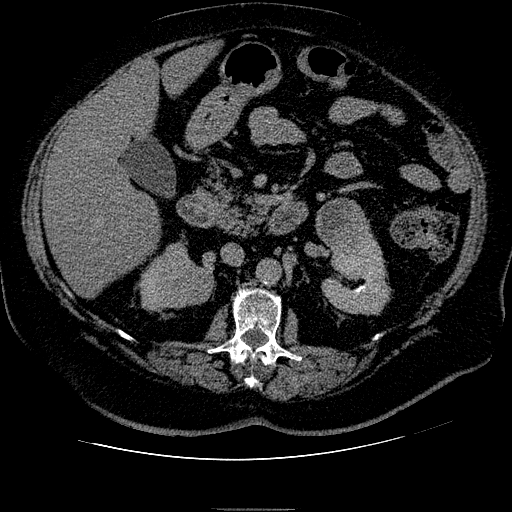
Axial slice of a contrast-enhanced CT (delayed phase), soft-tissue window (W 300, L 70).
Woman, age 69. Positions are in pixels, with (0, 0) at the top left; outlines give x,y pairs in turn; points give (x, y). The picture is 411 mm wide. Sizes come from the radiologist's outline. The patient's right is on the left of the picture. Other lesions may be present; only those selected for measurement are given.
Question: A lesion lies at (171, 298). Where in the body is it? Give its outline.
Answer: Mass in the right kidney, 5.3 × 4.6 cm, about 60 HU; outline (170,246,183,247,195,264,208,269,212,275,213,289,201,303,170,307,160,300,159,267).
Tissue diagnosis of the mass in the right kidney: clear cell RCC.